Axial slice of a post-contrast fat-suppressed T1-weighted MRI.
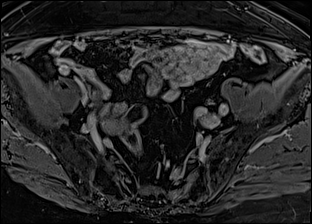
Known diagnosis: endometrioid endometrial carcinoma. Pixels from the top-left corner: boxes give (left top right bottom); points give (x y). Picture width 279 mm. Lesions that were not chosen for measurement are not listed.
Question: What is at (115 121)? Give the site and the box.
Answer: Edge of the uterus, 20 × 15 mm; box (102 118 123 134).